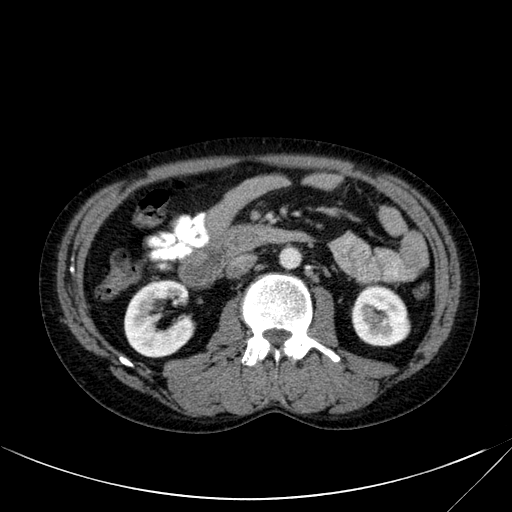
Picture 1: Axial slice of a contrast-enhanced CT, soft-tissue window.
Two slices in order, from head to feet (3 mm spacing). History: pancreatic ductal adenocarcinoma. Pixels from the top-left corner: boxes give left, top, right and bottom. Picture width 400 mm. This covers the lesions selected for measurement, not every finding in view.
A retroperitoneal lymph node is seen (12 × 5 mm); <box>253 264 267 271</box>.
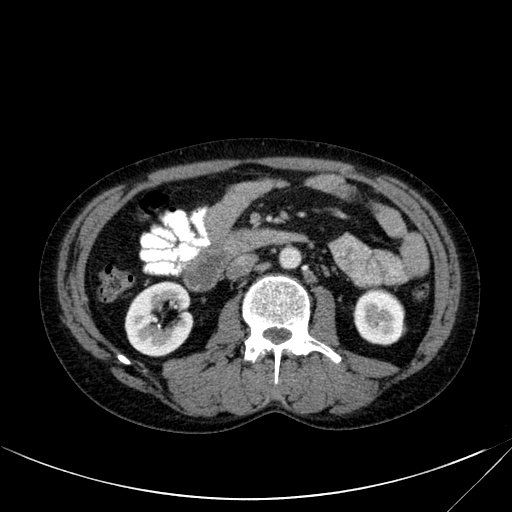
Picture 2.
A retroperitoneal lymph node is seen (15 × 8 mm); <box>254 262 271 274</box>.